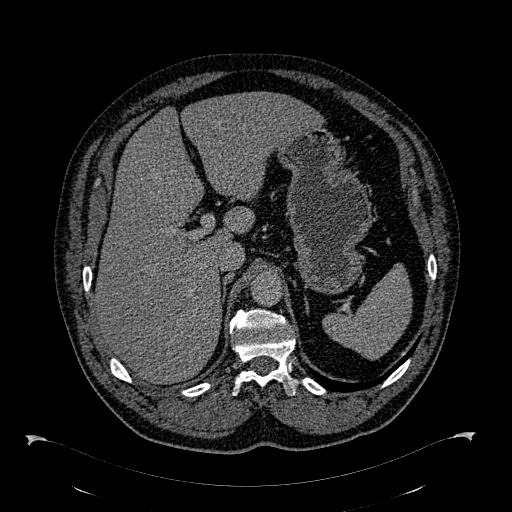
Picture 1: Contrast-enhanced CT, axial slice, soft-tissue window (W 450, L 110).
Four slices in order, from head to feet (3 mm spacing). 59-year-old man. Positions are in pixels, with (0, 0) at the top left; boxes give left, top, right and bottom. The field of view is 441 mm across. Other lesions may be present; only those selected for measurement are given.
[{"finding": "lesion in the right adrenal gland", "details": "11 × 7 mm", "box": "<box>223 273 233 282</box>"}]
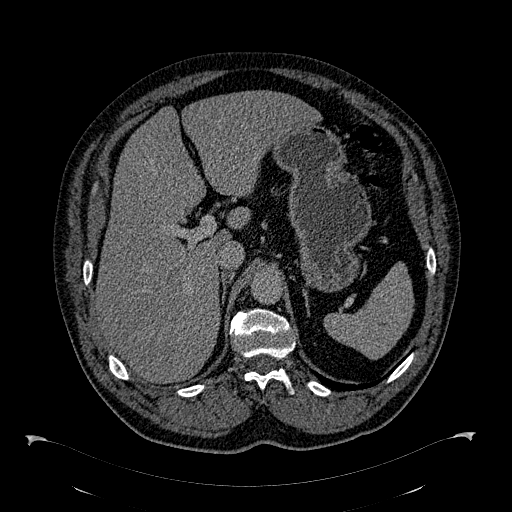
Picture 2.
[{"finding": "lesion in the right adrenal gland", "details": "13 mm in long axis", "box": "<box>221 272 234 283</box>"}]
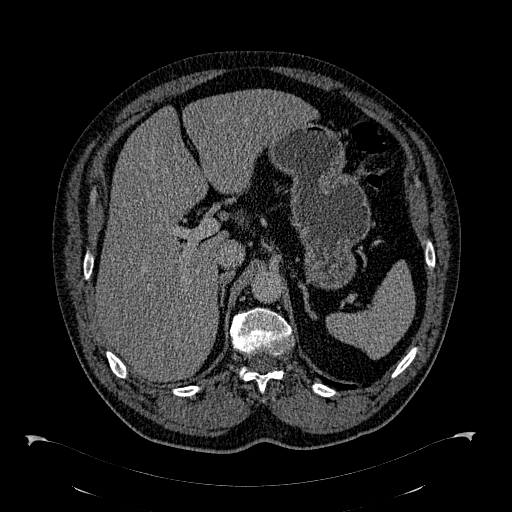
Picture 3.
[{"finding": "lesion in the right adrenal gland", "details": "15 × 10 mm", "box": "<box>220 271 235 283</box>"}]
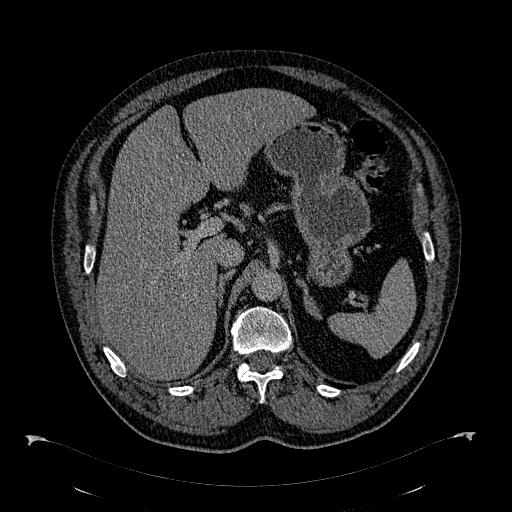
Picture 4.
[{"finding": "lesion in the right adrenal gland", "details": "11 mm in long axis", "box": "<box>223 271 233 280</box>"}]